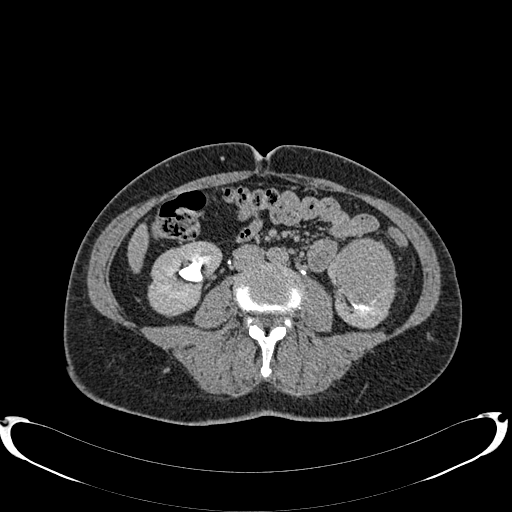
Contrast-enhanced CT (delayed phase), axial slice, soft-tissue window.
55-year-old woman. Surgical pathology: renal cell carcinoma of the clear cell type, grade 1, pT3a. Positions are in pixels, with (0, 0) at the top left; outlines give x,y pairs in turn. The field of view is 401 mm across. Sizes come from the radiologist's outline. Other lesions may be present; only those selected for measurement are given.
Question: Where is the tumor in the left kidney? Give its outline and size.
Answer: Outline (358,240,374,241,382,246,394,264,394,274,391,281,367,302,357,300,344,291,337,277,337,270,347,249), 5.0 cm in long axis.